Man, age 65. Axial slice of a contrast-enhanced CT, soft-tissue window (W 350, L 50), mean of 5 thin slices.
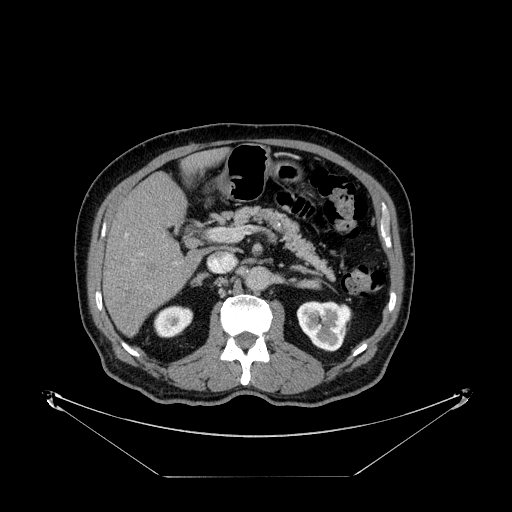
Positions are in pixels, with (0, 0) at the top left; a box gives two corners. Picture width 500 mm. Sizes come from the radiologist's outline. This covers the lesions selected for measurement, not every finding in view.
The picture shows a portal lymph node, 1.9 × 1.0 cm, mean 80 HU; box x1=184 y1=239 x2=203 y2=248.